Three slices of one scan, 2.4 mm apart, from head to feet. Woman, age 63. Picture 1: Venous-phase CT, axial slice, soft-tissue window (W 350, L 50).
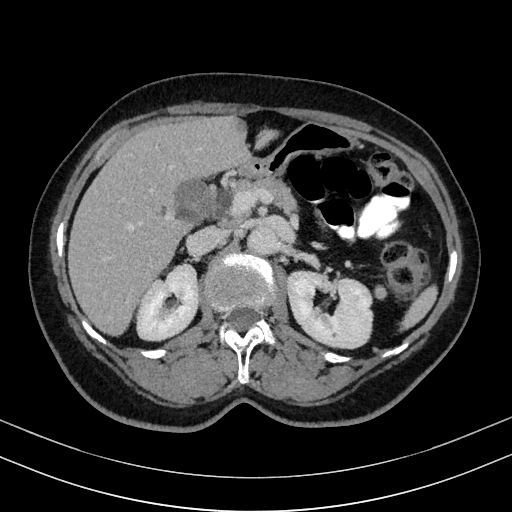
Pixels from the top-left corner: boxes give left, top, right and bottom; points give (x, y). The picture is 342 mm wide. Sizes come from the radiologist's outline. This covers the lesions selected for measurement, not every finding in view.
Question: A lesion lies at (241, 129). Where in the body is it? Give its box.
Answer: Hepatic lesion, 11 × 6 mm; <box>236 118 246 132</box>.
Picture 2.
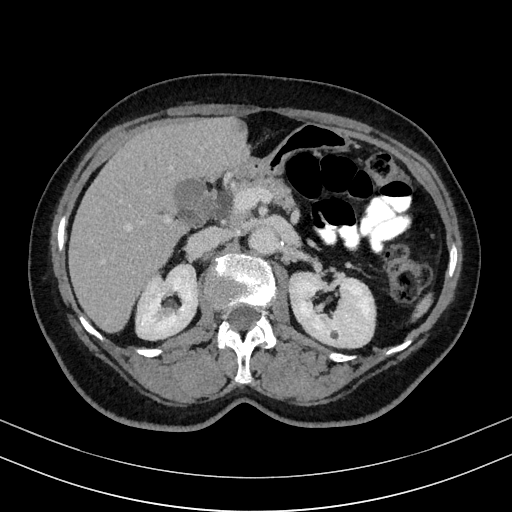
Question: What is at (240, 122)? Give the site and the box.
Answer: Hepatic lesion, 10 mm in long axis; <box>237 119 245 132</box>.
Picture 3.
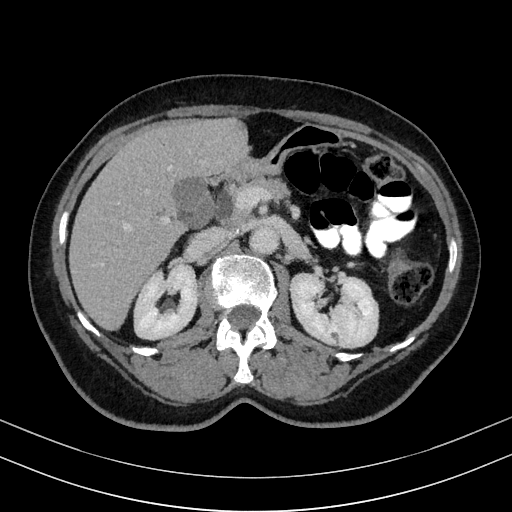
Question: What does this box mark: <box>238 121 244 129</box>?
Answer: Hepatic lesion, 6 mm in long axis.